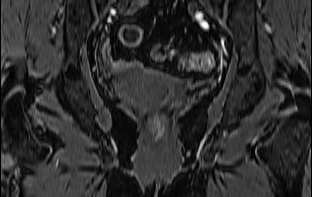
Coronal reformat of a post-contrast fat-suppressed T1-weighted MRI.
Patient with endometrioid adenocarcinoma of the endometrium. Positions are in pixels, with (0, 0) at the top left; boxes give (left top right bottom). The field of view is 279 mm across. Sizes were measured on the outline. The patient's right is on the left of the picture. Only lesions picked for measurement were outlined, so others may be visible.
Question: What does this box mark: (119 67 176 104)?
Answer: Uterus with the tumor inside it, 52 × 34 mm.